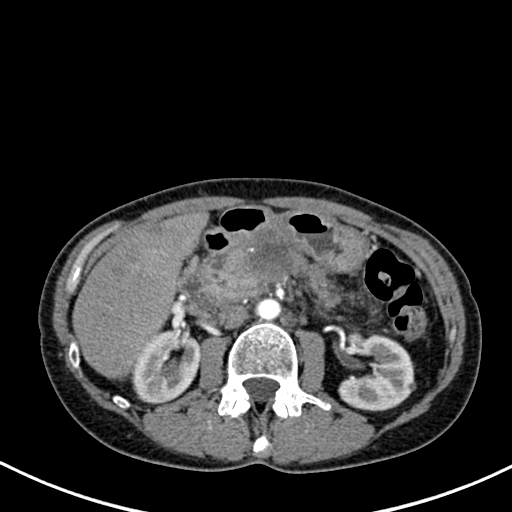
Picture 1: Axial slice of a contrast-enhanced CT, soft-tissue window (W 350, L 50).
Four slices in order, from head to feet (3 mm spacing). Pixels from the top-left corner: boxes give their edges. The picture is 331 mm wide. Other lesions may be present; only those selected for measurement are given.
Selected for measurement:
- Mass in the pancreas: 3.2 × 2.4 cm, averaging 30 HU; box (left=250, top=239, right=297, bottom=276)
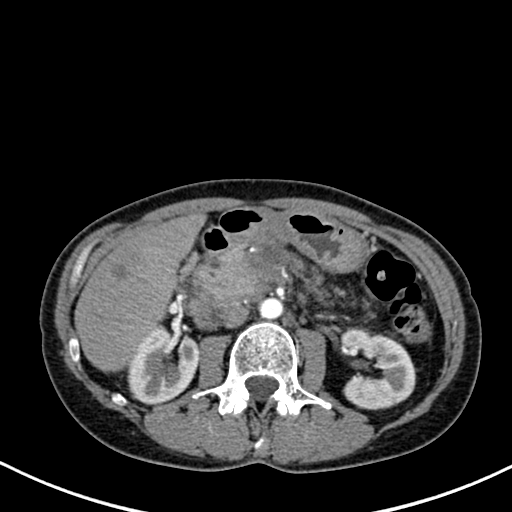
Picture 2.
- Mass in the pancreas: 2.4 cm in long axis, mean 30 HU; box (left=255, top=243, right=288, bottom=272)
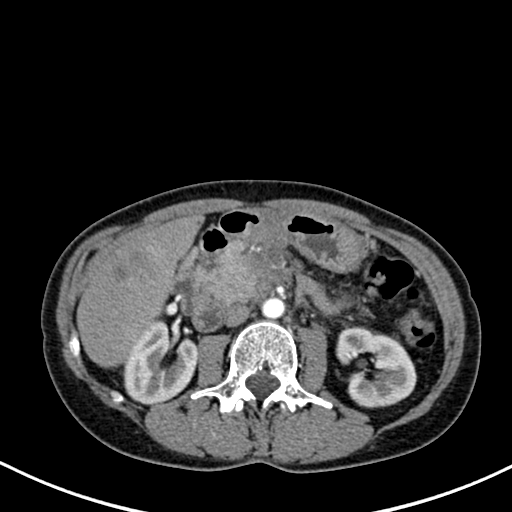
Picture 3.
- Outer part of the mass in the pancreas: 1.8 × 1.5 cm; box (left=261, top=246, right=285, bottom=267)
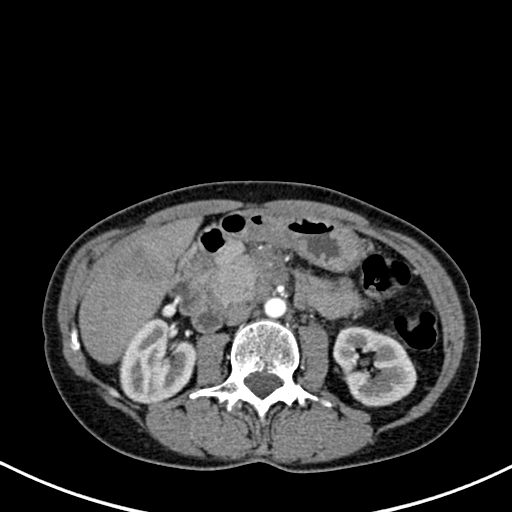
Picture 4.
- Outer part of the mass in the pancreas: 1.2 × 1.0 cm; box (left=266, top=249, right=282, bottom=262)
Tissue diagnosis of the mass in the pancreas: pancreatic ductal adenocarcinoma.